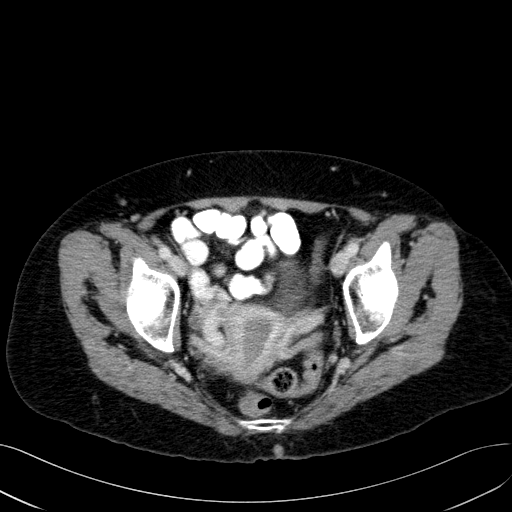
Picture 1: Axial slice of a CT, soft-tissue window.
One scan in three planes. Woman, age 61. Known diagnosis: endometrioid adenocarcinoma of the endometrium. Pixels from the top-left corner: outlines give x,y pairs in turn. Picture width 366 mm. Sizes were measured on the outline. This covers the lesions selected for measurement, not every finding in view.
FINDINGS: The outlined region in the uterus is seen (58 × 42 mm); outline (236,303,270,308,280,312,284,318,282,329,259,373,245,382,232,378,226,368,232,351,226,313).
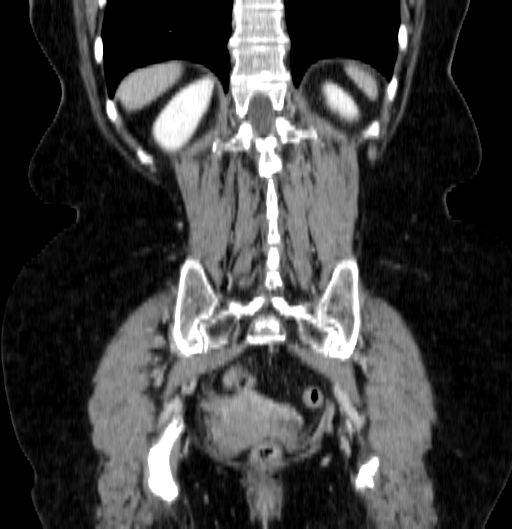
Picture 2: Coronal reformat of a CT, soft-tissue window.
FINDINGS: The outlined region in the uterus is seen (52 × 48 mm); outline (242,391,255,391,262,396,263,410,270,413,268,418,280,425,280,434,264,436,237,456,227,457,214,443,212,425,217,422,217,409).
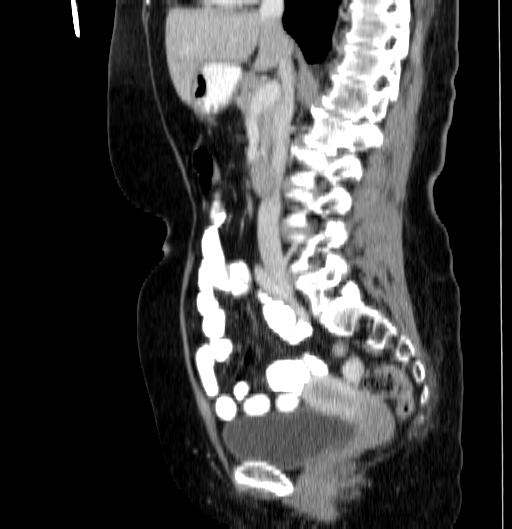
Picture 3: CT, sagittal reformat, soft-tissue window.
FINDINGS: The outlined region in the uterus is seen (72 × 49 mm); outline (331,374,366,391,372,398,382,400,389,408,393,420,388,439,354,457,341,456,353,443,358,425,346,422,340,415,326,415,303,401,302,396,305,383,313,378).
Whole outlined region in the uterus: 60 × 42 mm across and 63 mm from top to bottom; volume about 61 mL.